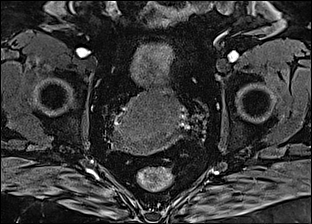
Picture 1: Post-contrast fat-suppressed T1-weighted MRI, axial slice.
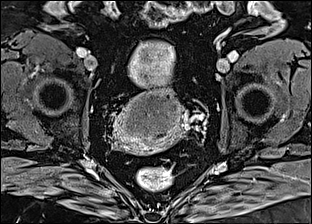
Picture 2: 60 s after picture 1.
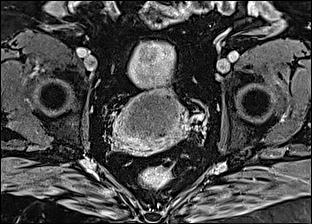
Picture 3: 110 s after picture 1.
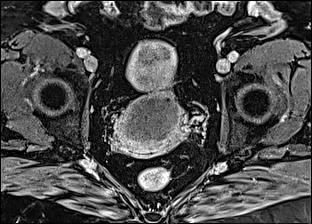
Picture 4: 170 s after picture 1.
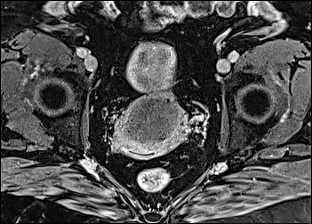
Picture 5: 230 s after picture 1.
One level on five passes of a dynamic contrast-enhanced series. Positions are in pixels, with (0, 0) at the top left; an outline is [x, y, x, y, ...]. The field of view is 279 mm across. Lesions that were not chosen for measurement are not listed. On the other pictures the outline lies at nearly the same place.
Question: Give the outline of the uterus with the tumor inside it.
Answer: Outline [155, 40, 167, 43, 175, 50, 177, 63, 171, 90, 188, 119, 185, 133, 176, 146, 150, 159, 140, 159, 120, 153, 114, 145, 113, 135, 124, 109, 134, 99, 144, 94, 133, 89, 125, 74, 130, 56, 138, 43], 10.8 cm in long axis.
Signal of the uterus with the tumor inside it, relative to picture 1: 1.5× on picture 2, 1.6× on picture 3, 1.5× on picture 4 and 1.5× on picture 5.
Pathology of the tumor in the uterus: endometrioid endometrial carcinoma.